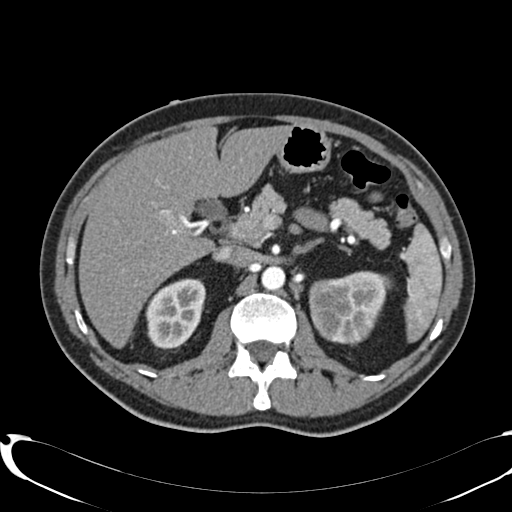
Picture 1: Contrast-enhanced CT (arterial phase), axial slice, soft-tissue window, mean of 3 thin slices.
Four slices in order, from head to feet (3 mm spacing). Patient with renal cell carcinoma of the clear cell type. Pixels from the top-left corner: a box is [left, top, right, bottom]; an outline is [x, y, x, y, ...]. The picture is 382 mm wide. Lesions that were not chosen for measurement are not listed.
- Outer part of the outlined region in the left kidney: 12 × 8 mm; outline [383, 275, 389, 276, 391, 282, 391, 287, 388, 289, 384, 288, 381, 283, 381, 277]
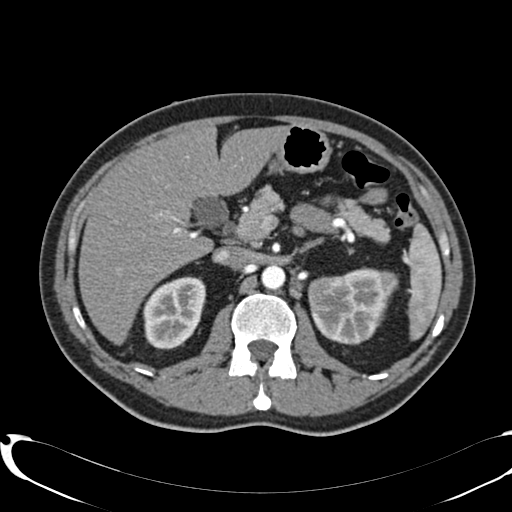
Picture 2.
| Finding | Details | Position |
|---|---|---|
| Outer part of the retroperitoneal lymph node | 6 × 4 mm | box [296, 285, 301, 291] |
| Outer part of the outlined region in the left kidney | 21 mm in long axis | outline [384, 271, 391, 272, 398, 281, 398, 285, 394, 292, 387, 298, 383, 297, 378, 280, 379, 273] |
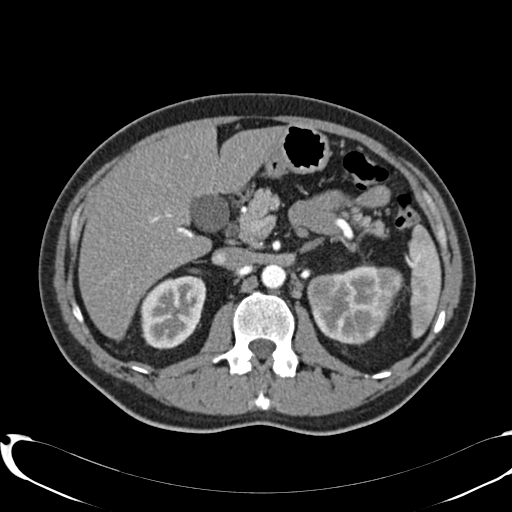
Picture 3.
| Finding | Details | Position |
|---|---|---|
| Edge of the retroperitoneal lymph node | 8 × 6 mm | box [294, 283, 302, 291] |
| Outer part of the outlined region in the left kidney | 33 mm in long axis | outline [382, 267, 391, 268, 399, 272, 402, 281, 395, 295, 392, 306, 386, 310, 381, 309, 378, 305, 380, 291, 375, 278, 376, 271] |
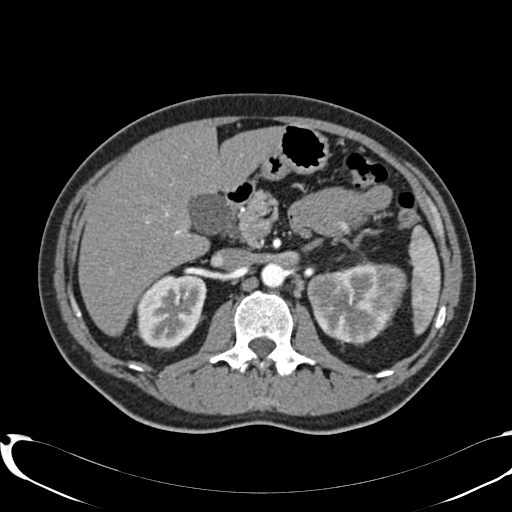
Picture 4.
| Finding | Details | Position |
|---|---|---|
| Retroperitoneal lymph node | 9 mm in short axis | box [292, 281, 303, 291] |
| Outer part of the outlined region in the left kidney | 38 × 24 mm | outline [380, 264, 390, 264, 398, 267, 405, 277, 397, 308, 390, 313, 379, 312, 371, 305, 371, 300, 375, 294, 377, 286, 374, 271, 376, 266] |